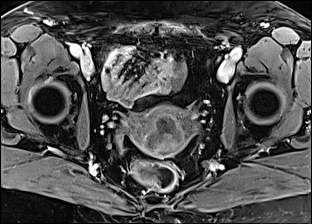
Picture 1: Post-contrast fat-suppressed T1-weighted MRI, axial slice. 251 mm wide.
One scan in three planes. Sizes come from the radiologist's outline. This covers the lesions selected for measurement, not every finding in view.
- Uterus with the tumor inside it: 55 × 44 mm
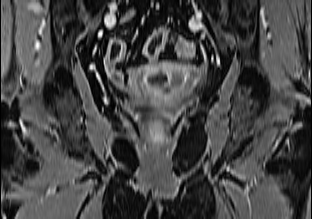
Picture 2: Coronal reformat of a post-contrast fat-suppressed T1-weighted MRI. 251 mm wide.
- Uterus with the tumor inside it: 56 mm in long axis
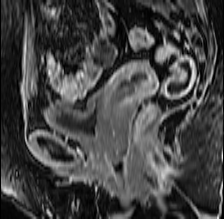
Picture 3: Post-contrast fat-suppressed T1-weighted MRI, sagittal reformat. 180 mm wide.
- Uterus with the tumor inside it: 58 mm in long axis
In three dimensions the uterus with the tumor inside it is 56 × 44 mm across and 48 mm from top to bottom, with a volume near 48 mL.
The tumor in the uterus proved to be endometrial carcinoma, endometrioid type.